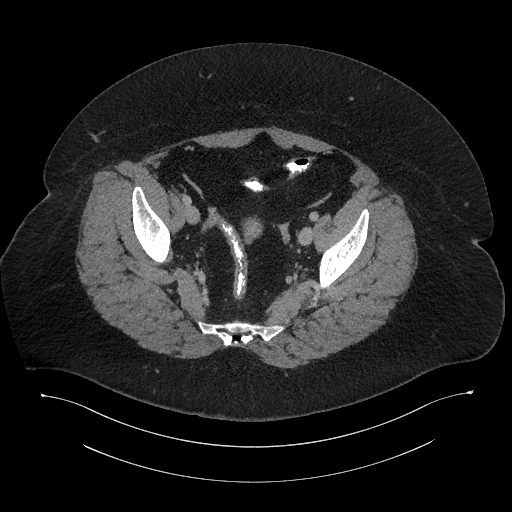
Picture 1: Contrast-enhanced CT (venous phase), axial slice, soft-tissue window (W 400, L 50).
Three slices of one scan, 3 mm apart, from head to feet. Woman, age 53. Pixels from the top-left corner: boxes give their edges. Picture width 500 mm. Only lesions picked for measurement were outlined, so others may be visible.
The edge of the uterus is seen (26 × 22 mm); box (left=242, top=217, right=264, bottom=242).
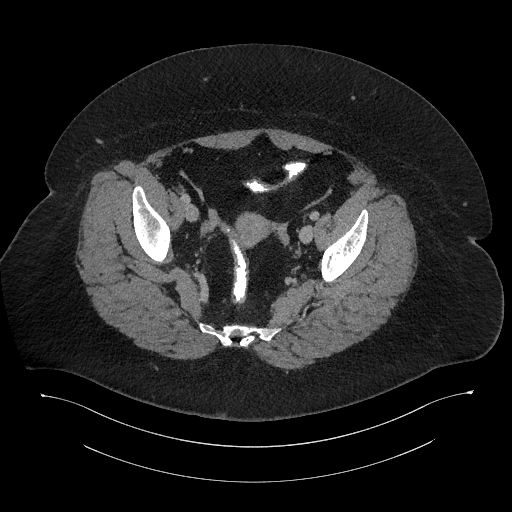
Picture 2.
The picture shows the edge of the uterus, 38 mm in long axis; box (left=235, top=212, right=271, bottom=248).
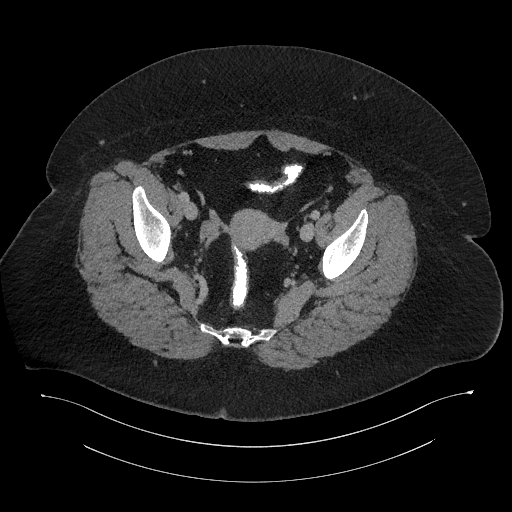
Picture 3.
The uterus is seen (45 × 42 mm, averaging 60 HU); box (left=231, top=209, right=276, bottom=251).